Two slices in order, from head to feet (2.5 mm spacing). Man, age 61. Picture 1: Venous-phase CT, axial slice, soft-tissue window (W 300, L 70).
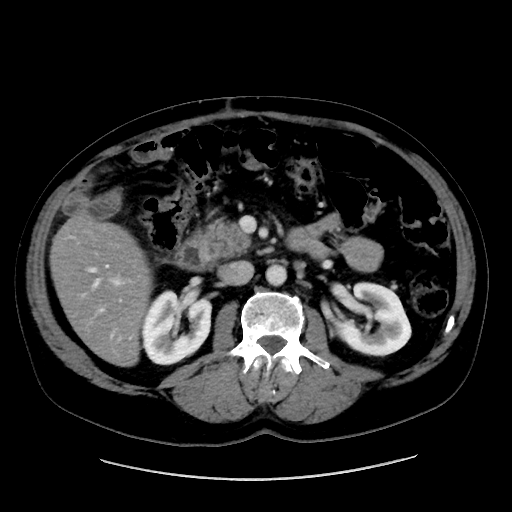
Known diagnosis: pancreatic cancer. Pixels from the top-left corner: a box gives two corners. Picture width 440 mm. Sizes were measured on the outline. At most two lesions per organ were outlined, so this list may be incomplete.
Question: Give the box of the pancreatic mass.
Answer: Box x1=204 y1=244 x2=217 y2=257, 1.3 × 1.2 cm.
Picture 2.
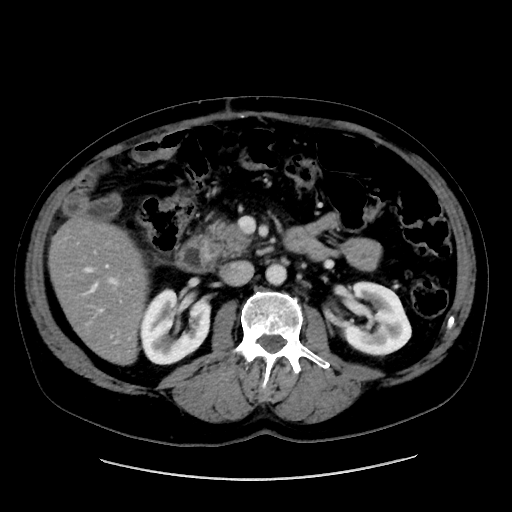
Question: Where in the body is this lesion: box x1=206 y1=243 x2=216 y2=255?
Answer: Pancreatic mass, 1.1 cm in long axis.